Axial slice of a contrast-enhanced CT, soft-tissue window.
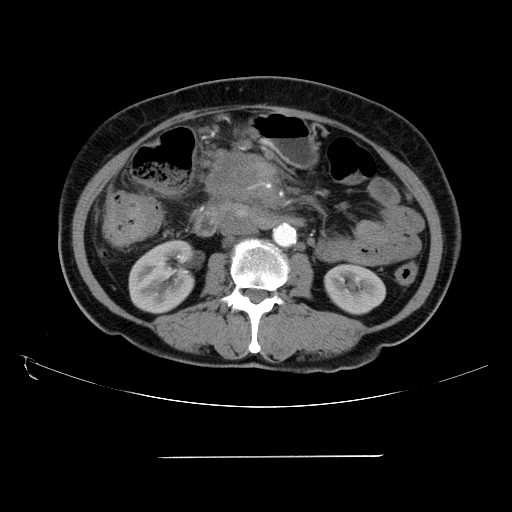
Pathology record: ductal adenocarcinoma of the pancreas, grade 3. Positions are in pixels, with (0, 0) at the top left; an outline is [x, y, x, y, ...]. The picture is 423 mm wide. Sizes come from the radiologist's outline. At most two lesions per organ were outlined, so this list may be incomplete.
FINDINGS: Mass in the head of the pancreas: 67 × 54 mm; outline [219, 148, 232, 153, 256, 154, 269, 162, 277, 175, 278, 200, 273, 204, 257, 207, 246, 215, 235, 215, 221, 207, 208, 193, 206, 187, 214, 150].